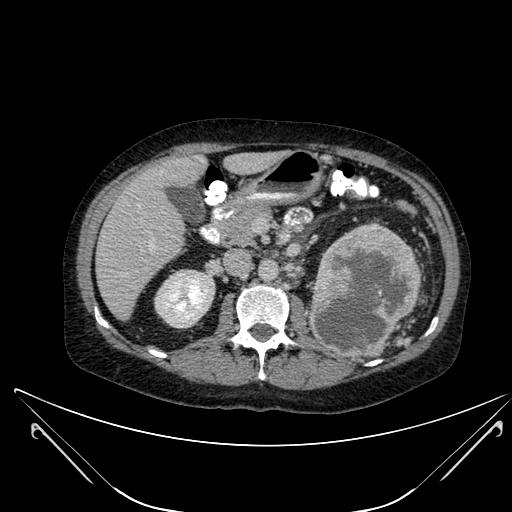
Picture 1: Contrast-enhanced CT (venous phase), axial slice, soft-tissue window.
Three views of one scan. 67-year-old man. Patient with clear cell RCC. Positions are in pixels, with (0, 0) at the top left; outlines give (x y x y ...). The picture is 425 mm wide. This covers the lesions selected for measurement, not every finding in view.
Mass in the left kidney: 11.3 × 8.6 cm; outline (378 224 396 235 410 249 420 275 417 297 410 311 393 327 379 354 374 356 338 354 319 343 309 322 319 266 326 249 336 239 360 226).
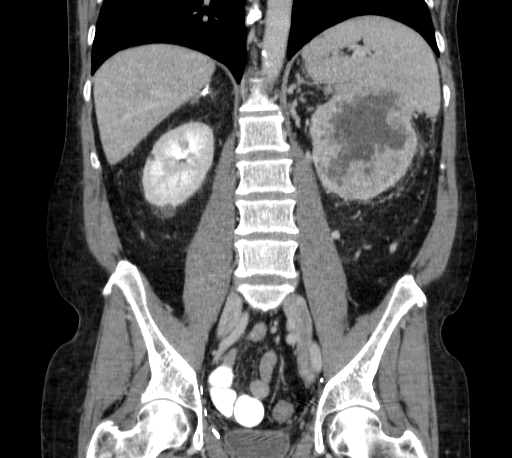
Picture 2: Venous-phase CT, coronal reformat, soft-tissue window.
The picture shows a mass in the left kidney, 10.6 × 9.1 cm; outline (354 78 381 78 403 88 414 101 415 109 411 118 417 146 407 170 384 191 367 199 342 199 337 193 327 191 320 182 312 158 311 118 316 107 331 98 335 84).
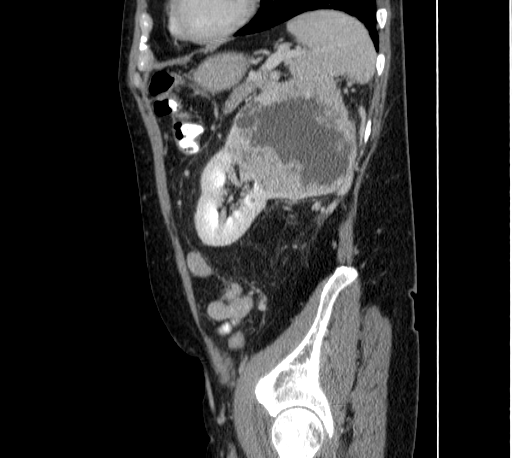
Picture 3: Sagittal reformat of a venous-phase CT, soft-tissue window (W 350, L 50).
A mass in the left kidney is seen (11.3 cm in long axis); outline (305 76 332 77 354 130 356 143 351 170 340 186 328 193 300 199 274 198 261 191 254 181 243 180 237 165 230 163 226 151 229 130 241 107 260 93 265 82 284 82 290 78).
Over the whole scan the mass in the left kidney measures 11.4 × 8.6 cm across and 10.3 cm from top to bottom, about 520 mL.